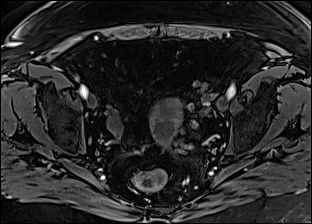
Picture 1: Axial slice of a post-contrast fat-suppressed T1-weighted MRI.
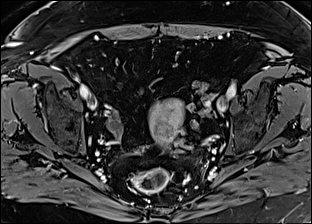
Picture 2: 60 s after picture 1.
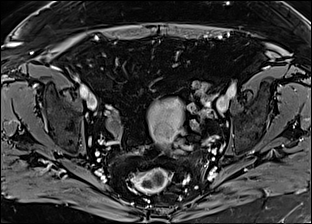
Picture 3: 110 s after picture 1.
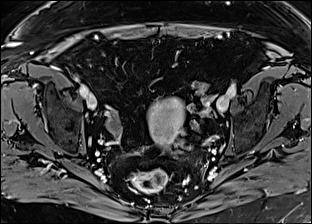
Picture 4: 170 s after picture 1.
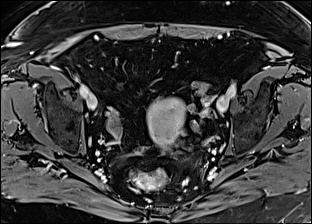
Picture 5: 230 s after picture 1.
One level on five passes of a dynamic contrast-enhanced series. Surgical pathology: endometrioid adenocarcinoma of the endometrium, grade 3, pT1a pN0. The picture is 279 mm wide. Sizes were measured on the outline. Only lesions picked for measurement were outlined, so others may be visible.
- Uterine tumor: 36 × 20 mm